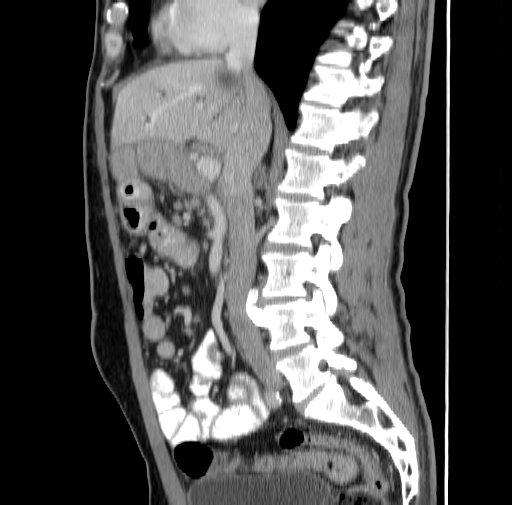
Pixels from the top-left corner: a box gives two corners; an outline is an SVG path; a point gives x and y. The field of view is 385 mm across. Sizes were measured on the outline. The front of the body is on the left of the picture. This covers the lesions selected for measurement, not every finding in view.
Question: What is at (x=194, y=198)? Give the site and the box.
Answer: Retroperitoneal lymph node, 0.9 cm in short axis; box x1=189 y1=196 x2=200 y2=208.
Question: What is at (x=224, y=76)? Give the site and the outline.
Answer: Hepatic lesion, 2.1 × 1.7 cm; outline M221 64L232 67L238 76L237 84L231 89L220 88L215 78L217 67Z.
Contrast-enhanced CT, sagittal reformat, soft-tissue window.